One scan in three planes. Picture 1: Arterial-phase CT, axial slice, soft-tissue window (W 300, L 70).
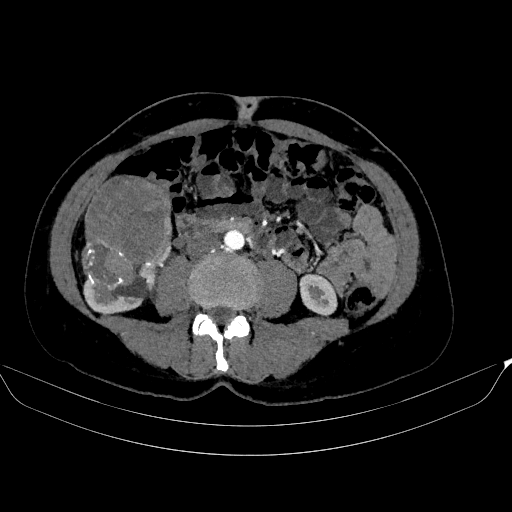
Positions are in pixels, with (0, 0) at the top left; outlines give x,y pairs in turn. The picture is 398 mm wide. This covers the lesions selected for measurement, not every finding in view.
A right renal lesion is seen (4.8 cm in long axis); outline (87,239,103,242,120,252,135,270,134,281,114,288,104,288,92,283,86,276,82,263,82,254). A mass in the right kidney is seen (7.1 cm in long axis); outline (120,176,139,177,161,186,170,202,171,228,166,242,154,256,139,265,134,264,120,250,90,236,86,231,86,214,96,192,102,184).
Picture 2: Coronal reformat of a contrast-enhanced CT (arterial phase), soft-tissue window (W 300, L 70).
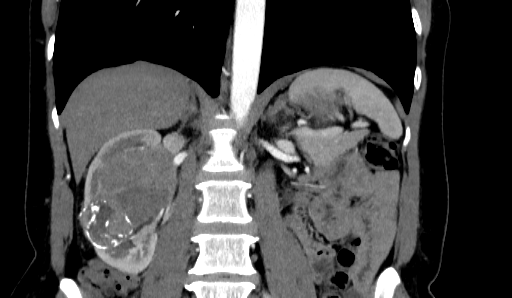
A right renal lesion is seen (4.7 cm in long axis); outline (91,198,106,199,111,202,134,225,135,228,130,235,132,237,112,249,97,248,86,237,83,225,77,217,82,206). The picture shows a mass in the right kidney, 6.3 × 5.9 cm; outline (135,145,157,145,169,151,174,161,174,191,161,209,141,223,131,220,125,212,102,195,103,185,97,178,103,162,114,151).
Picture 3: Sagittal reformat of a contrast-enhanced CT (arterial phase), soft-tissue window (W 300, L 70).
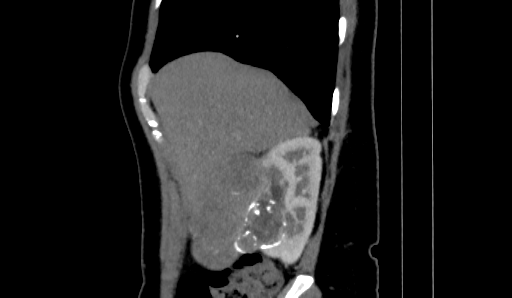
A mass in the right kidney is seen (9.6 × 4.0 cm); outline (235,154,255,156,263,164,269,178,263,186,264,194,261,198,252,202,240,216,240,226,233,244,234,251,237,253,236,258,220,269,206,268,194,258,191,249,193,239,188,224,190,216,216,178,220,162). Right renal lesion: 5.0 × 3.7 cm; outline (272,198,278,202,282,208,286,226,281,243,252,252,237,251,235,242,249,206,258,199).
In three dimensions the right renal lesion is 5.0 × 3.2 cm across and 4.3 cm from top to bottom, with a volume near 32 mL.
Tissue diagnosis of the mass in the right kidney: clear cell renal cell carcinoma.